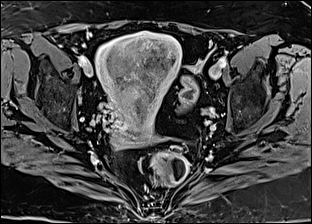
Picture 1: Post-contrast fat-suppressed T1-weighted MRI, axial slice. 279 mm wide.
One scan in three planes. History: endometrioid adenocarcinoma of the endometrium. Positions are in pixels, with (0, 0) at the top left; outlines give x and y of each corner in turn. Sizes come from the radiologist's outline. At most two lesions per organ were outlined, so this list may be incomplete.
- Uterus with the tumor inside it: 100 × 74 mm; <outline>142 31 169 35 181 48 180 64 155 113 151 135 144 140 133 141 123 135 123 117 98 76 97 50 101 44</outline>
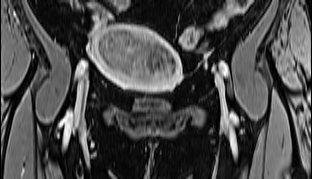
Picture 2: Coronal reformat of a post-contrast fat-suppressed T1-weighted MRI. 279 mm wide.
- Uterus with the tumor inside it: 85 mm in long axis; <outline>115 22 132 22 148 27 171 45 178 54 181 70 177 84 165 93 143 93 121 88 104 75 89 55 95 36 104 27 110 27</outline>
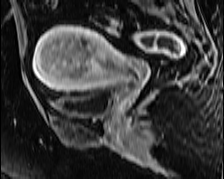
Picture 3: Sagittal reformat of a post-contrast fat-suppressed T1-weighted MRI. 200 mm wide.
- Uterus with the tumor inside it: 98 × 61 mm; <outline>54 25 86 27 104 36 124 55 135 56 142 60 140 77 97 86 92 91 54 91 41 82 34 71 35 47 39 38</outline>
Whole uterus with the tumor inside it: 101 × 75 mm across and 64 mm from top to bottom; volume about 210 mL.